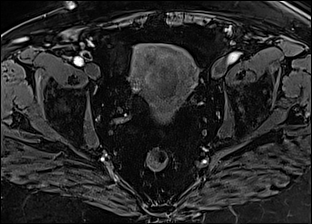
Picture 1: Axial slice of a post-contrast fat-suppressed T1-weighted MRI. 279 mm wide.
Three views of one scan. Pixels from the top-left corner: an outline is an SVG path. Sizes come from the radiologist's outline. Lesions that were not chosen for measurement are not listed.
- Tumor-bearing uterus: 76 × 62 mm; outline M158 43L180 47L189 52L198 69L196 85L167 123L155 121L146 101L131 89L128 77L134 48L138 44Z
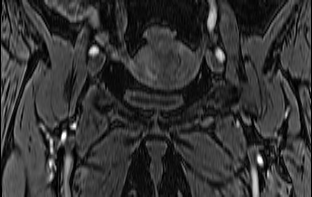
Picture 2: Post-contrast fat-suppressed T1-weighted MRI, coronal reformat. 279 mm wide.
- Tumor-bearing uterus: 65 mm in long axis; outline M155 36H174L175 39L186 45L198 60L199 67L188 84L182 88L161 91L151 89L136 80L127 63Z
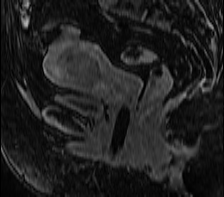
Picture 3: Sagittal reformat of a post-contrast fat-suppressed T1-weighted MRI. 200 mm wide.
- Tumor-bearing uterus: 87 mm in long axis; outline M64 36H77L95 43L113 66L127 72V79L133 83L130 88L132 93L126 97L88 95L53 84L45 75L43 67L47 47L56 38Z
In three dimensions the tumor-bearing uterus is 77 × 62 × 56 mm (long axis, short axis, height), with a volume near 110 mL.
Tissue diagnosis of the tumor in the uterus: endometrioid endometrial carcinoma.